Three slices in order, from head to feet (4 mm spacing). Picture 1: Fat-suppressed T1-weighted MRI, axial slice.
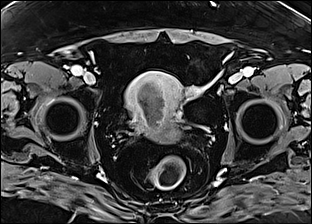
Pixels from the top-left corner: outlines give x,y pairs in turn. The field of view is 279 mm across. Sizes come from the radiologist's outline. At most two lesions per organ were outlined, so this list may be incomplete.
FINDINGS: The uterus with the tumor inside it is seen (6.1 cm in long axis); outline (150,71,164,72,174,77,183,89,164,133,157,138,147,136,125,101,130,83).
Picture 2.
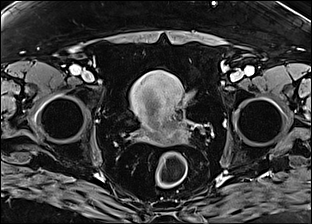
FINDINGS: Uterus with the tumor inside it: 5.8 × 4.7 cm; outline (154,70,171,73,183,89,182,98,159,134,151,133,142,126,129,100,133,84).
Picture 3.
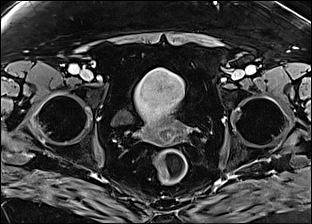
FINDINGS: The picture shows the uterus with the tumor inside it, 5.3 × 4.3 cm; outline (155,68,164,68,181,77,185,88,177,106,163,116,158,125,152,126,146,124,139,114,134,102,134,93,143,75).
IMPRESSION: Tissue diagnosis of the tumor in the uterus: endometrioid endometrial carcinoma.